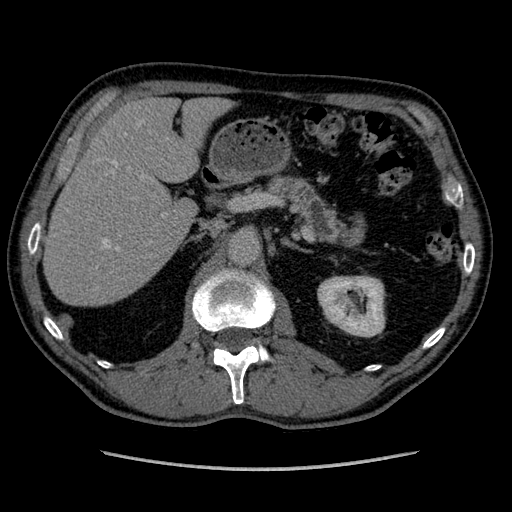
CT, axial slice, soft-tissue window (W 450, L 110).
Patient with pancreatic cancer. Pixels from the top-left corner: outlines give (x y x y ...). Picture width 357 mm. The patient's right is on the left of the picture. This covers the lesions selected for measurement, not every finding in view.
The picture shows the outlined region in the pancreas, 5.5 × 1.7 cm; outline (299 177 317 193 339 223 340 236 337 240 326 242 318 237 283 189 284 180).